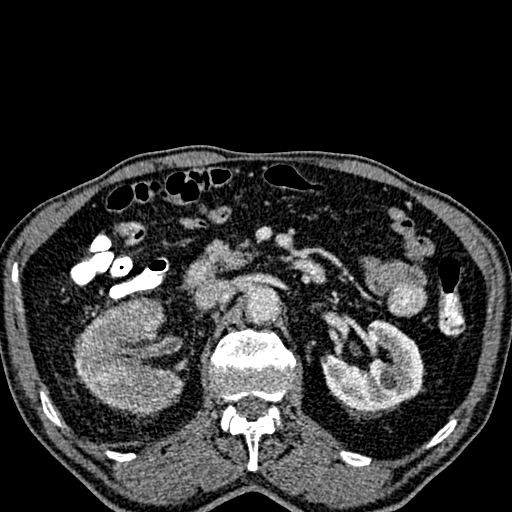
Picture 1: Venous-phase CT, axial slice, soft-tissue window (W 360, L 60).
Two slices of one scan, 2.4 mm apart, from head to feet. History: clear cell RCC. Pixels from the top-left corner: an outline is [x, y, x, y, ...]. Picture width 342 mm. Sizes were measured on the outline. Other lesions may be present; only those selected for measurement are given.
FINDINGS: The region outlined for the tumor in the right kidney is seen (7.8 cm in long axis); outline [148, 298, 159, 302, 163, 318, 153, 338, 123, 343, 118, 347, 119, 355, 174, 373, 182, 383, 177, 398, 159, 410, 135, 411, 104, 403, 86, 389, 76, 369, 74, 349, 82, 330, 103, 311, 132, 299].
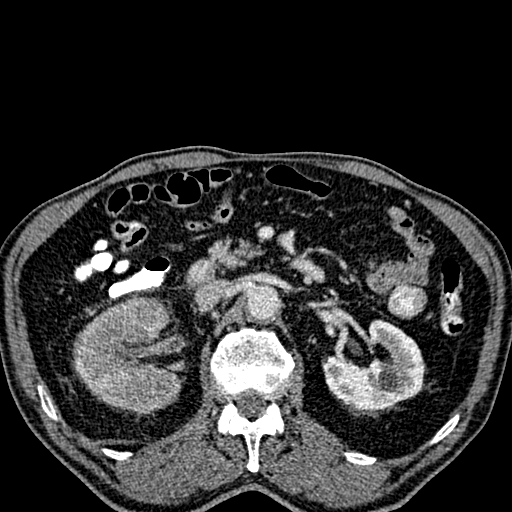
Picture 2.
FINDINGS: The region outlined for the tumor in the right kidney is seen (7.7 cm in long axis); outline [141, 297, 160, 301, 165, 308, 167, 321, 155, 335, 125, 344, 121, 356, 125, 360, 173, 373, 180, 386, 169, 403, 148, 410, 118, 407, 94, 396, 80, 378, 74, 357, 77, 338, 96, 315, 121, 302].